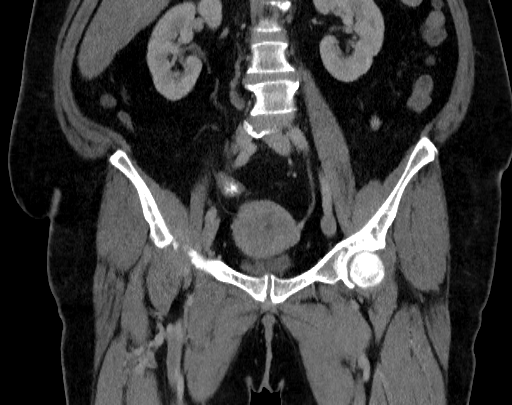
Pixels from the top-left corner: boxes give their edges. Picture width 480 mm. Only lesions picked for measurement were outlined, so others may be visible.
The tumor-bearing uterus is seen (65 mm in long axis); box (left=231, top=200, right=299, bottom=260).
Tissue diagnosis of the tumor in the uterus: endometrioid adenocarcinoma of the endometrium.
CT, coronal reformat, soft-tissue window (W 400, L 90).